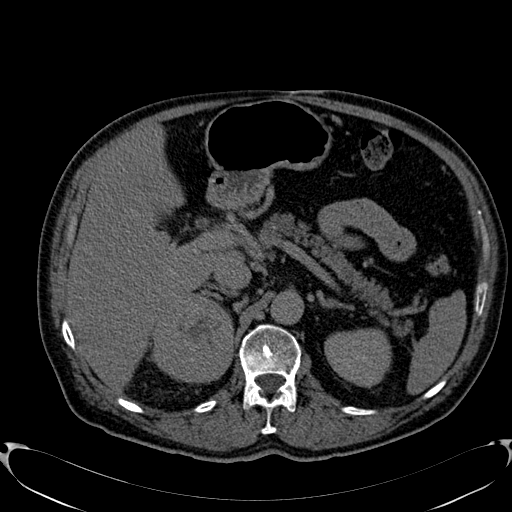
Picture 1: Axial slice of a contrast-enhanced CT (delayed phase), soft-tissue window (W 450, L 110), mean of 3 thin slices.
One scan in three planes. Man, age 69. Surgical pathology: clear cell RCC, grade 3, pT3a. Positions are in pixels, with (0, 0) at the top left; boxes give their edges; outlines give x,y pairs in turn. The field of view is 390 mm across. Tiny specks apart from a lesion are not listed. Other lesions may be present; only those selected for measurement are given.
Tumor in the right kidney: 69 × 64 mm, mean 60 HU; outline (188,294,200,294,214,300,229,315,233,325,232,357,222,375,207,381,188,381,173,376,160,367,154,354,153,334,159,318,169,304).
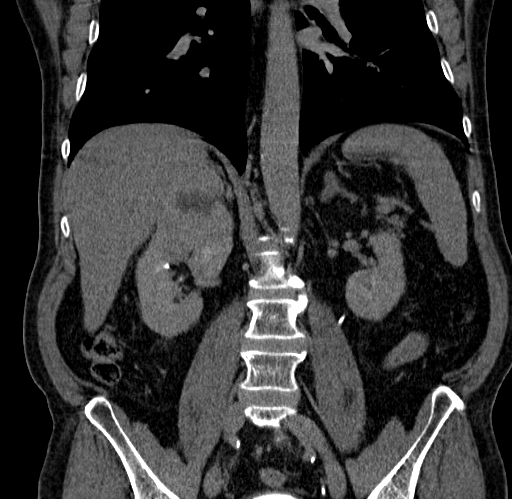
Picture 2: Coronal reformat of a delayed-phase CT, soft-tissue window (W 450, L 110).
The picture shows the edge of the mass in the right kidney (part 1 of 3), 8 × 2 mm; box (left=147, top=273, right=157, bottom=275). The edge of the mass in the right kidney (part 2 of 3) is seen (16 × 1 mm); box (left=143, top=268, right=164, bottom=268). Edge of the mass in the right kidney (part 3 of 3): 37 mm in long axis; outline (159,231,181,236,184,242,193,244,188,251,145,251,150,249,151,236). The picture shows a tumor in the right kidney, 64 mm in long axis, about 55 HU; outline (189,169,209,169,220,176,225,194,223,200,232,223,231,237,220,247,196,248,195,244,186,239,187,236,158,222,160,217,158,210,163,198,167,196,182,172).
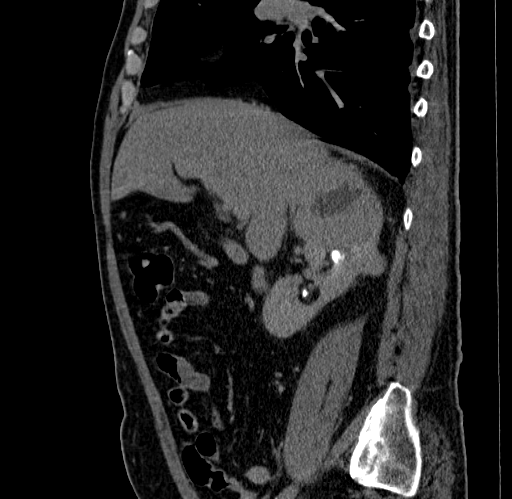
Picture 3: Sagittal reformat of a delayed-phase CT, soft-tissue window (W 450, L 110).
Tumor in the right kidney: 79 mm in long axis, mean 55 HU; outline (325,162,355,164,360,169,361,178,377,194,382,208,381,220,384,221,378,238,358,247,308,248,311,243,305,239,309,236,295,223,294,214,298,210,286,199,289,197,291,181,308,174). Edge of the mass in the right kidney: 30 × 14 mm; outline (371,257,383,259,385,261,383,263,388,265,384,268,386,270,381,271,382,272,378,273,376,275,369,275,364,272,350,267,350,265,355,263,355,261,357,260,369,259).
Whole tumor in the right kidney: 73 × 64 × 67 mm (long axis, short axis, height); volume about 130 mL.